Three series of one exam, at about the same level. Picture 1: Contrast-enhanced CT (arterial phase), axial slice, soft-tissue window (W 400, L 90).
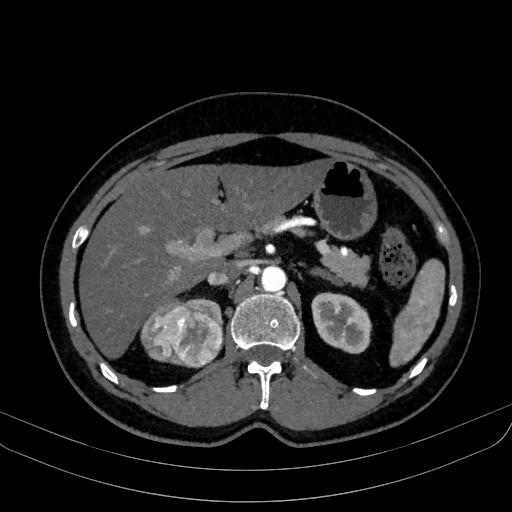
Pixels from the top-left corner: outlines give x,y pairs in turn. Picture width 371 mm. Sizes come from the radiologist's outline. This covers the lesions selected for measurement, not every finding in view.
| Finding | Details | Position |
|---|---|---|
| Outer part of the mass in the right kidney | 2.1 × 1.1 cm | outline (177,307,183,307,188,309,188,315,183,320,169,326,165,325,164,319,166,315,170,310) |
| Tumor in the right kidney | 4.4 cm in long axis, averaging 125 HU | outline (197,312,217,321,222,331,221,347,211,361,195,367,182,361,165,339,163,332) |
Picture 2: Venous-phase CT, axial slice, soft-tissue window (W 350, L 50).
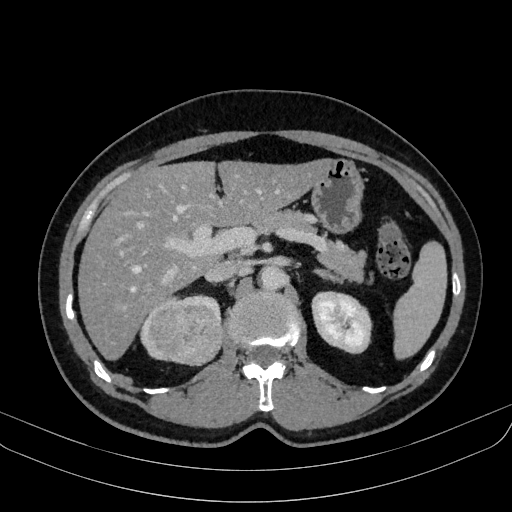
| Finding | Details | Position |
|---|---|---|
| Outer part of the mass in the right kidney | 2.0 cm in long axis | outline (172,308,180,309,181,314,176,319,172,331,168,332,163,331,162,321,164,314) |
| Tumor in the right kidney | 4.2 × 3.5 cm, averaging 90 HU | outline (194,310,204,310,217,318,221,328,221,341,213,358,202,364,190,365,183,362,178,356,175,343,176,325,184,314) |
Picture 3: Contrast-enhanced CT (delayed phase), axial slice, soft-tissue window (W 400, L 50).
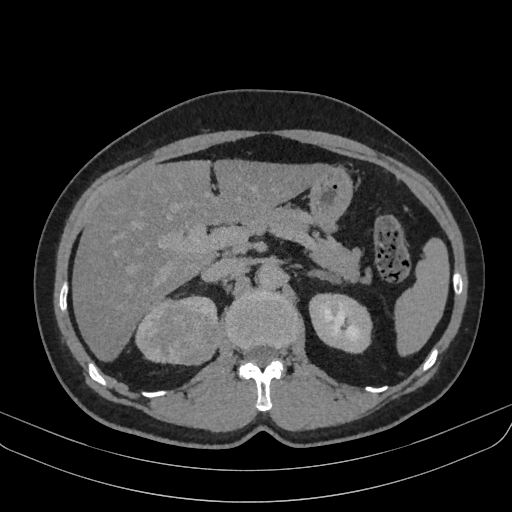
| Finding | Details | Position |
|---|---|---|
| Outer part of the mass in the right kidney | 2.4 × 1.1 cm | outline (177,303,186,305,188,307,188,309,187,311,177,315,166,326,162,326,160,325,160,318,163,309,167,306) |
| Tumor in the right kidney | 4.1 cm in long axis, about 65 HU | outline (199,311,209,313,215,318,218,330,217,343,210,359,195,364,187,363,176,357,167,341,166,332,169,325,180,315) |
Mean attenuation of the tumor in the right kidney: 125 HU on picture 1 (arterial phase), 90 HU on picture 2 (venous phase) and 65 HU on picture 3 (delayed phase).
Tissue diagnosis of the tumor in the right kidney: renal cell carcinoma of the clear cell type.